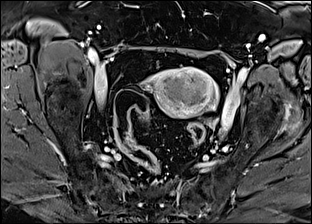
Picture 1: Oblique axial slice of a post-contrast fat-suppressed T1-weighted MRI.
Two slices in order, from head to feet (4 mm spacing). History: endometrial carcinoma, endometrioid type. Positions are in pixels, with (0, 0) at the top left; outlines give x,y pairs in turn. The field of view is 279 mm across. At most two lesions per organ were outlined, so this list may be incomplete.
FINDINGS: The picture shows the uterus (wall and tumor together), outline (184,67,195,68,206,73,213,82,213,92,205,109,192,117,178,118,166,114,161,109,154,93,158,75,168,70).
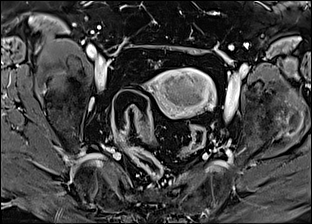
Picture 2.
FINDINGS: Uterus (wall and tumor together): outline (189,68,208,76,211,87,207,102,201,110,183,118,166,116,151,91,151,83,157,75,172,70).